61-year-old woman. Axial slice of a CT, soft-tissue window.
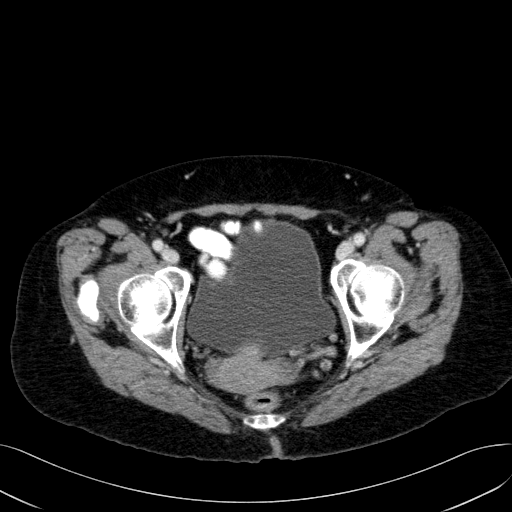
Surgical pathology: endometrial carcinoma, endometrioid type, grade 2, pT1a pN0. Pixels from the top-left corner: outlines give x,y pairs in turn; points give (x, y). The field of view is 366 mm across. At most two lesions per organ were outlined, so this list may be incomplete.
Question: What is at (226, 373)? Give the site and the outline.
Answer: Outlined region in the uterus, 4.7 × 3.6 cm; outline (246,343,257,343,260,347,261,358,270,361,275,367,276,377,274,383,253,392,241,393,220,389,214,384,212,378,213,368,237,354).